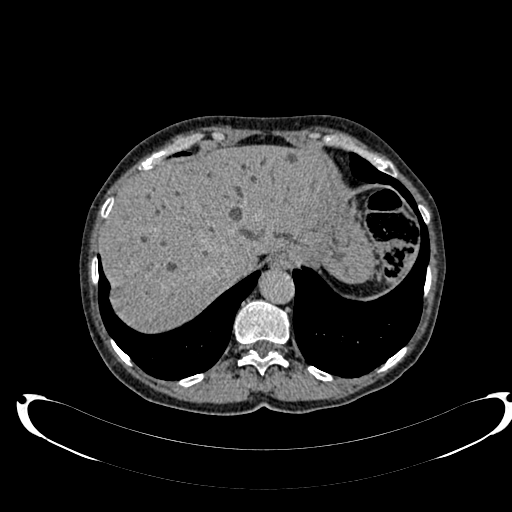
Picture 1: Axial slice of a contrast-enhanced CT, soft-tissue window (W 350, L 50).
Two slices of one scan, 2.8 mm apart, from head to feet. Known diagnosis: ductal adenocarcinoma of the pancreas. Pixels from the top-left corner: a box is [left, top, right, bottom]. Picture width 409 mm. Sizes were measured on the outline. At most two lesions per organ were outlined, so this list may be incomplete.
FINDINGS: The picture shows a hepatic lesion, 1.3 × 1.2 cm, about 5 HU; box [229, 206, 242, 221].
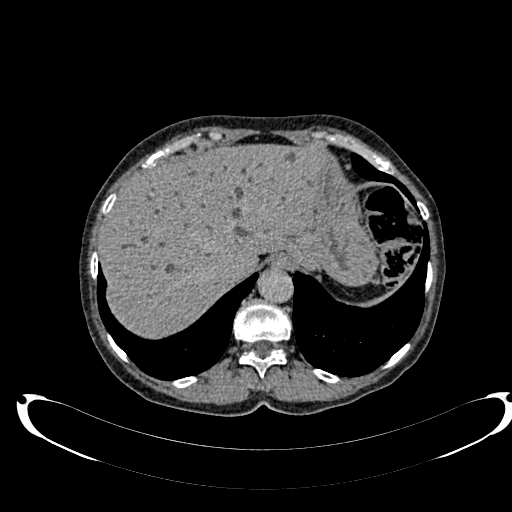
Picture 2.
FINDINGS: Hepatic lesion: 1.0 × 0.8 cm, averaging −5 HU; box [232, 206, 241, 217].